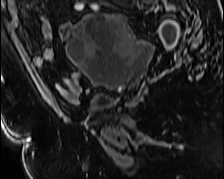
Sagittal reformat of a post-contrast fat-suppressed T1-weighted MRI.
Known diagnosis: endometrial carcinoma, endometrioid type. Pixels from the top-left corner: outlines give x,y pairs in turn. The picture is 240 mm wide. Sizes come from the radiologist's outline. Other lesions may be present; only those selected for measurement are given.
- Mass in the right ovary: 9.6 × 8.1 cm; outline (115,11,126,16,135,36,154,47,144,72,133,73,127,83,119,84,116,88,92,85,82,71,70,62,65,50,67,39,74,36,73,26,85,13)